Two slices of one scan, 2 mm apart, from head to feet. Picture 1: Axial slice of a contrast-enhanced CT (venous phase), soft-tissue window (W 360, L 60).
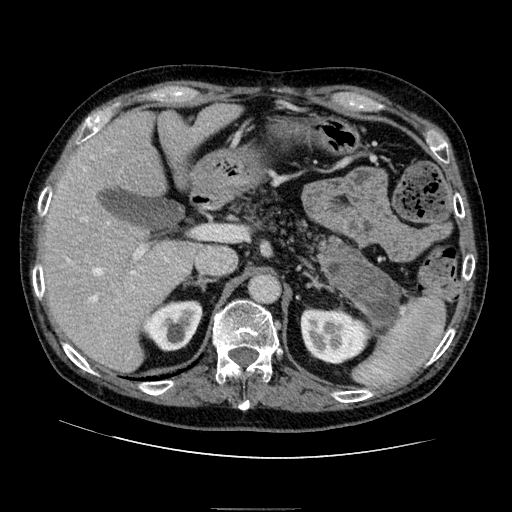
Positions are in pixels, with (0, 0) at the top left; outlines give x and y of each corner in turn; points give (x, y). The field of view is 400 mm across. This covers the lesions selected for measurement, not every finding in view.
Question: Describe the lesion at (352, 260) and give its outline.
Answer: Tumor in the pancreas, 82 × 35 mm, about 45 HU; <outline>334 242 349 244 397 283 399 314 391 326 384 328 372 326 350 298 329 283 319 263 319 252 323 246</outline>.
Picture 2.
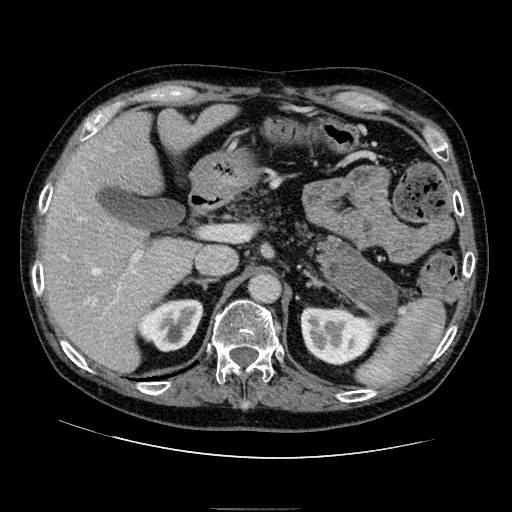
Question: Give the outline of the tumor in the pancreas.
Answer: <outline>335 242 346 243 395 282 398 290 398 308 392 319 381 321 373 318 326 279 317 260 324 246</outline>, 77 × 33 mm, averaging 45 HU.